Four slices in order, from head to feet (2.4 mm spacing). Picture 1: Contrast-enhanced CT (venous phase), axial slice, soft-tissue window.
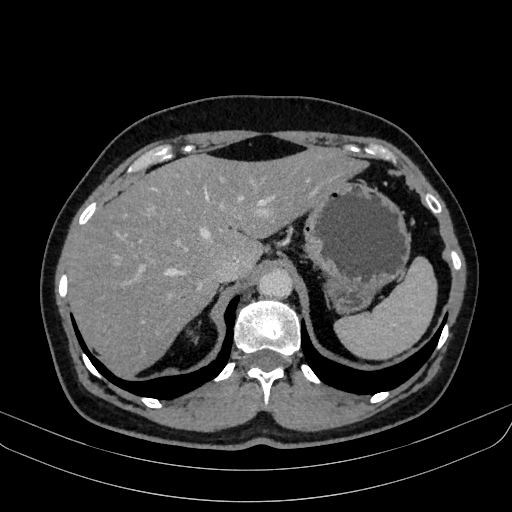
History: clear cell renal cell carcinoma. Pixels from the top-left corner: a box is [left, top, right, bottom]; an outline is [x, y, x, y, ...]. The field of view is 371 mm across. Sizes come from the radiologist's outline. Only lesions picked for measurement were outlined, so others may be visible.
Selected for measurement:
- Outer part of the tumor in the right kidney: 6 mm in long axis; box [185, 329, 192, 336]
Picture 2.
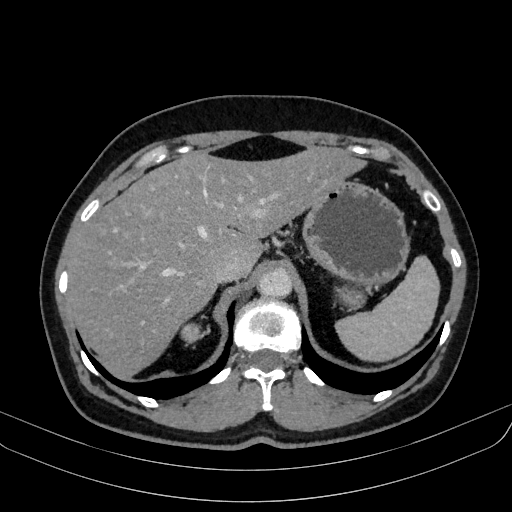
- Outer part of the tumor in the right kidney: 16 mm in long axis; outline [188, 323, 195, 323, 199, 326, 198, 337, 195, 341, 191, 343, 186, 342, 181, 338, 180, 331, 182, 326]
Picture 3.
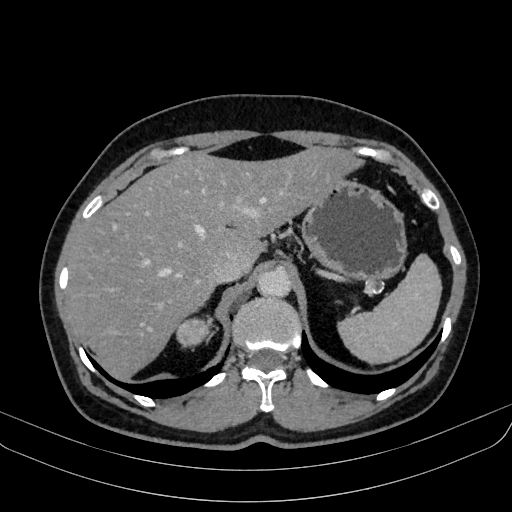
- Edge of the tumor in the right kidney: 25 × 19 mm; outline [191, 318, 198, 318, 205, 321, 208, 329, 208, 333, 205, 339, 193, 346, 186, 346, 179, 343, 176, 338, 176, 331, 182, 322]
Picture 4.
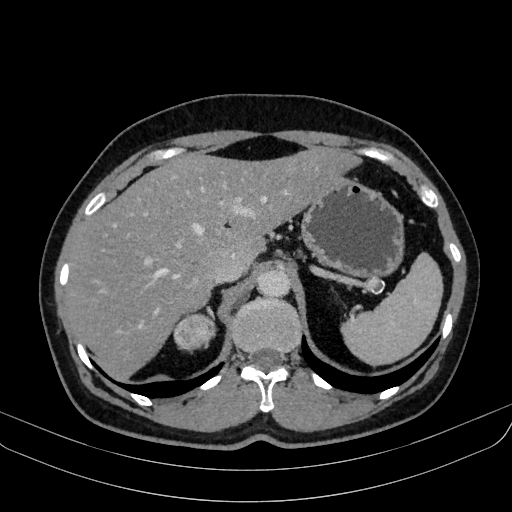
- Tumor in the right kidney: 32 × 26 mm; outline [194, 314, 209, 317, 215, 325, 215, 331, 209, 344, 194, 351, 185, 351, 180, 349, 174, 340, 174, 331, 180, 320]